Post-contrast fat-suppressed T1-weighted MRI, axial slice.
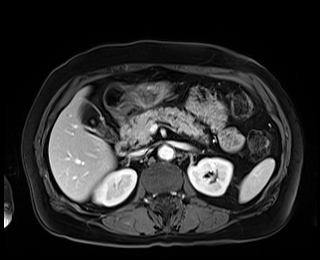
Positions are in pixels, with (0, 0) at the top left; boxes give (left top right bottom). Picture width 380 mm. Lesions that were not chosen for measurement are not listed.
- Mass in the pancreas: 2.7 × 2.2 cm; box (133 116 151 135)